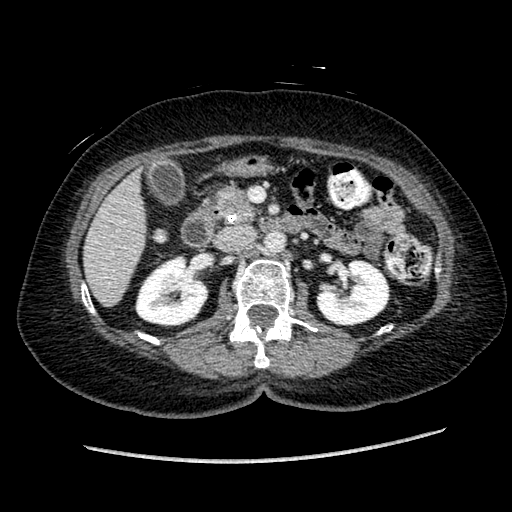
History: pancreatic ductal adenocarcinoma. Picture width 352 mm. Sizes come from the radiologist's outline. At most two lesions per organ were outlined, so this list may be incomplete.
- Mass in the head of the pancreas: 3.1 × 1.9 cm
Venous-phase CT, axial slice, soft-tissue window.